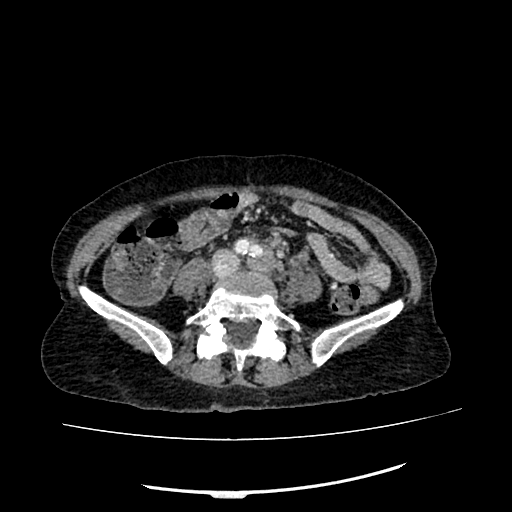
Picture 1: Axial slice of a contrast-enhanced CT, soft-tissue window (W 360, L 60).
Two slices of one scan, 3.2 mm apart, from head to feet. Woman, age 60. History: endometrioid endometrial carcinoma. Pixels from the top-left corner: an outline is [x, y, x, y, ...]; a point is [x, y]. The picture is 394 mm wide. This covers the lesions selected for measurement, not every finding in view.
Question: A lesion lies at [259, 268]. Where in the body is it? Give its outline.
Answer: Edge of the mass in the retroperitoneum, 23 × 16 mm; outline [267, 249, 271, 250, 274, 253, 275, 256, 274, 266, 271, 271, 268, 272, 254, 271, 249, 268, 247, 264, 247, 260, 257, 260, 261, 258, 263, 252].
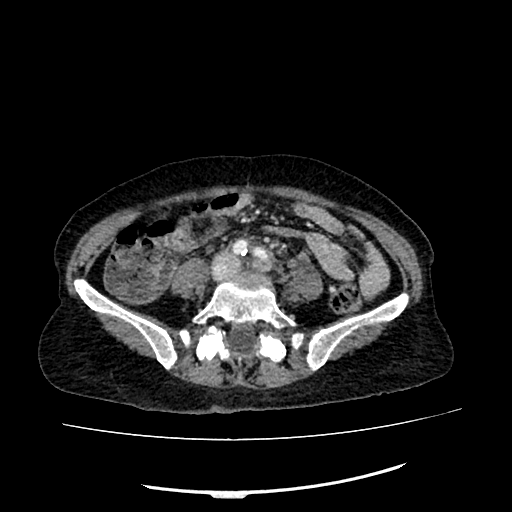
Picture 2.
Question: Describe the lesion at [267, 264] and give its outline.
Answer: Edge of the mass in the retroperitoneum, 17 × 11 mm; outline [258, 259, 270, 259, 272, 263, 272, 267, 270, 270, 264, 272, 259, 272, 255, 270, 251, 265, 252, 261].